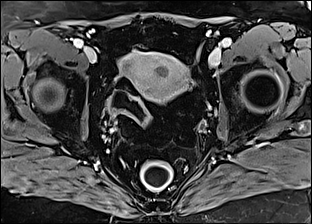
Picture 1: Axial slice of a post-contrast fat-suppressed T1-weighted MRI. 279 mm wide.
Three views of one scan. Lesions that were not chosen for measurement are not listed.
FINDINGS: Tumor-bearing uterus: 6.9 × 4.5 cm.
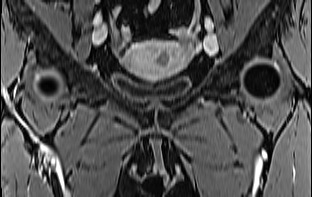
Picture 2: Post-contrast fat-suppressed T1-weighted MRI, coronal reformat. 279 mm wide.
FINDINGS: The tumor-bearing uterus is seen (6.5 × 4.0 cm).
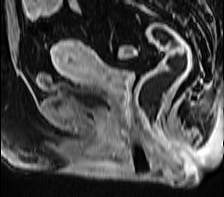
Picture 3: Post-contrast fat-suppressed T1-weighted MRI, sagittal reformat. 200 mm wide.
FINDINGS: The tumor-bearing uterus is seen (7.4 × 3.8 cm).
Over the whole scan the tumor-bearing uterus measures 7.3 × 4.5 cm across and 4.2 cm from top to bottom, about 70 mL.
IMPRESSION: The tumor in the uterus proved to be endometrial carcinoma, endometrioid type.